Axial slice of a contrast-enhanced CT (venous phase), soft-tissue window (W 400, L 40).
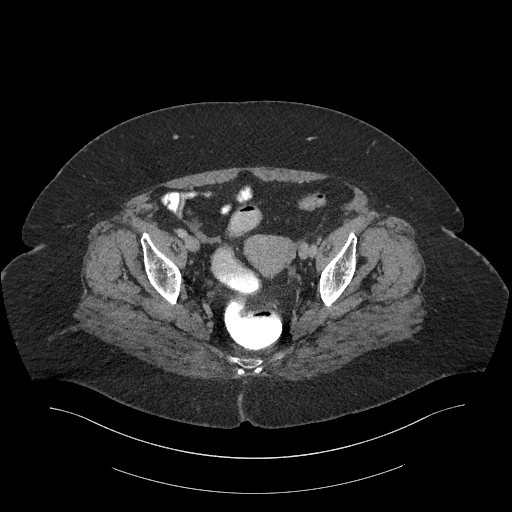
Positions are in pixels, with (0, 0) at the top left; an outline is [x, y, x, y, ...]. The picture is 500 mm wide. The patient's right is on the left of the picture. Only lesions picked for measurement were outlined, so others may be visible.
The uterus with the tumor inside it is seen (52 × 42 mm, about 60 HU); outline [252, 236, 286, 238, 296, 246, 292, 259, 270, 278, 264, 278, 245, 255, 244, 242].
The tumor in the uterus proved to be endometrioid endometrial carcinoma.